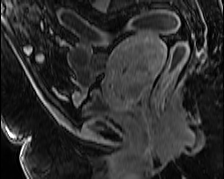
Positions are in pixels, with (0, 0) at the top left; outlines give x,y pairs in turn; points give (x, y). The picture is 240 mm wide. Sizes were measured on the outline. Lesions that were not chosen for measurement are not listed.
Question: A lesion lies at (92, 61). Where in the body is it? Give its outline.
Answer: Mass in the left ovary, 4.6 cm in long axis; outline (71,48,81,48,88,50,94,54,96,52,103,52,106,55,109,56,104,70,96,75,95,81,89,85,83,85,77,81,76,75,69,66,67,55).
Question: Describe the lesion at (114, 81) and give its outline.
Answer: Tumor in the uterus, 8.1 × 4.5 cm; outline (136,39,153,39,158,43,162,53,146,81,128,88,135,103,113,102,107,96,104,86,107,78,118,66,116,52).
Pathology of the tumor in the uterus: endometrioid adenocarcinoma of the endometrium.
Post-contrast fat-suppressed T1-weighted MRI, sagittal reformat.